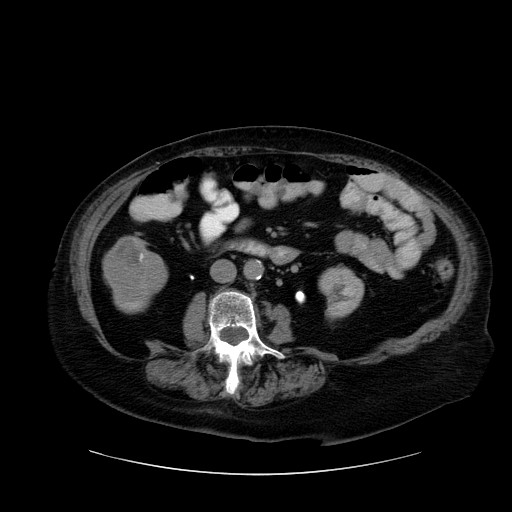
TECHNIQUE: Contrast-enhanced CT (delayed phase), axial slice, soft-tissue window.
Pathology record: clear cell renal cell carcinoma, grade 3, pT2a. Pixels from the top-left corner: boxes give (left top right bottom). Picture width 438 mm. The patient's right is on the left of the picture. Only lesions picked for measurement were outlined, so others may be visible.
FINDINGS: A tumor in the right kidney is seen (59 mm in long axis); box (103 237 166 304).